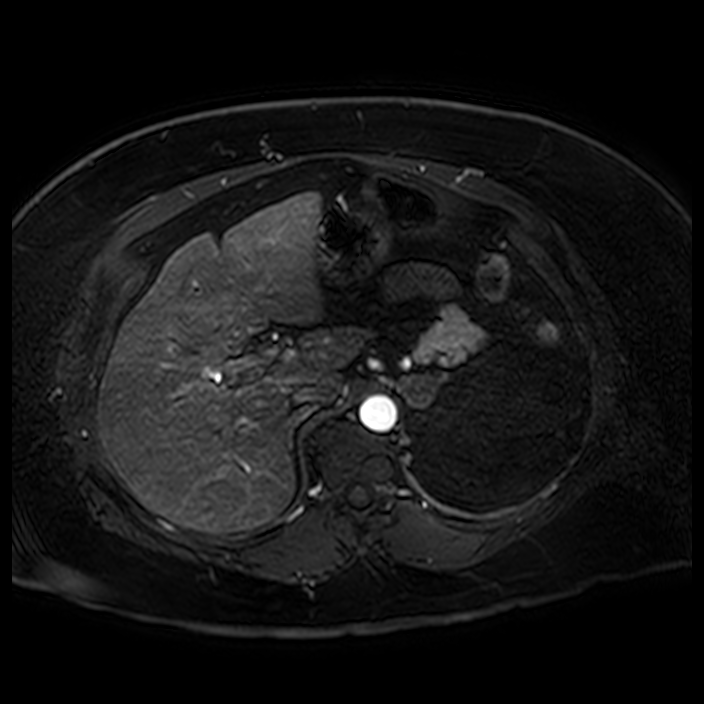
Picture 1: Post-contrast fat-suppressed T1-weighted MRI, axial slice.
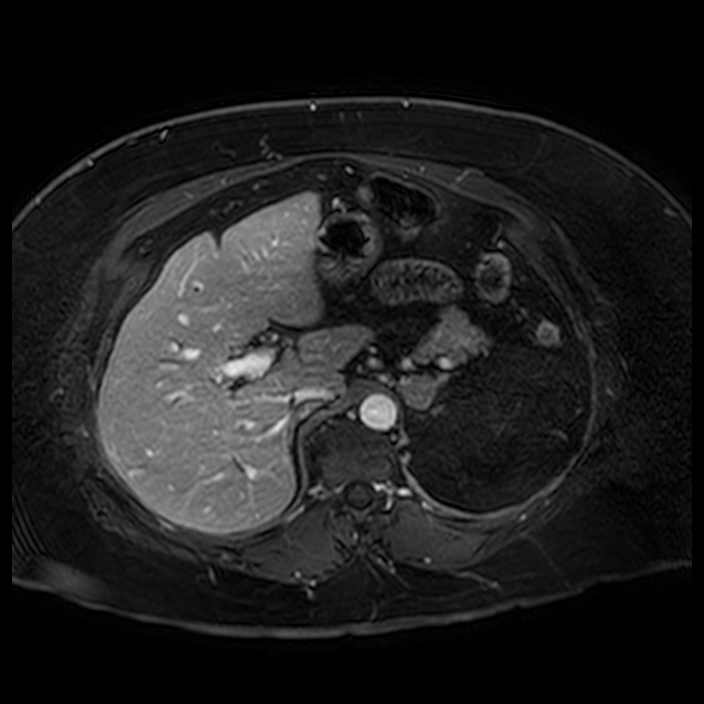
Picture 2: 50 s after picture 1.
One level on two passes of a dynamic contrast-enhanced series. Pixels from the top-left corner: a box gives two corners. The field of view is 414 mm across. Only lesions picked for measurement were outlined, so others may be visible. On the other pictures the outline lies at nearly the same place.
Lesion in the left adrenal gland: 22 × 21 mm; box x1=403 y1=372 x2=437 y2=409.
Signal of the lesion in the left adrenal gland, relative to picture 1: 1.4× on picture 2.